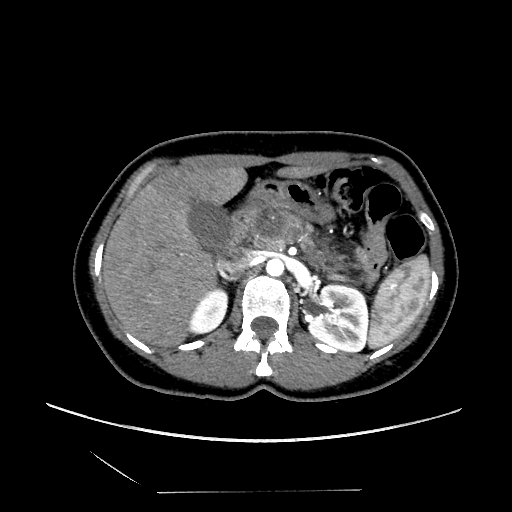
Picture 1: Arterial-phase CT, axial slice, soft-tissue window (W 300, L 70).
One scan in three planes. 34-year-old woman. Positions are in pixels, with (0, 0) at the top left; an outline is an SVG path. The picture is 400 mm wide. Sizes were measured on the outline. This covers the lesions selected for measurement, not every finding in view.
The picture shows a pancreatic head mass, 3.0 × 2.6 cm, mean 50 HU; outline M263 206H268L278 209L286 217L288 222L283 236L277 239H266L260 237L252 229L251 218L254 212Z.
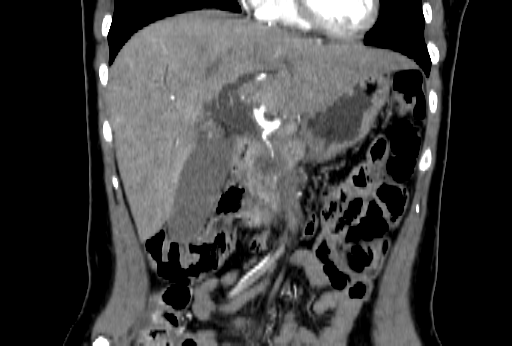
Picture 2: Coronal reformat of a contrast-enhanced CT (arterial phase), soft-tissue window (W 300, L 70).
A pancreatic head mass is seen (4.2 cm in long axis, mean 55 HU); outline M272 141H289L286 148L288 152L287 165L285 168L281 170L276 177L275 181L271 184H256L255 177L250 174L253 170L251 158L254 153L255 148Z.
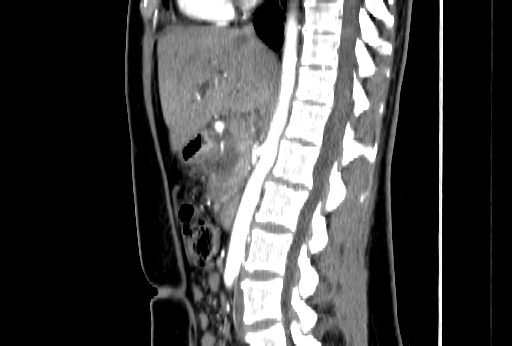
Picture 3: Sagittal reformat of a contrast-enhanced CT (arterial phase), soft-tissue window (W 300, L 70).
Pancreatic head mass: 3.6 × 2.6 cm, about 55 HU; outline M222 141H229L234 144L240 156L238 163L233 167L234 174L225 184L218 185L212 181L211 176L204 168V164L207 161L206 152L212 144H218Z.
In three dimensions the pancreatic head mass is 3.0 × 2.6 cm across and 3.5 cm from top to bottom, with a volume near 14 mL.
Tissue diagnosis of the pancreatic head mass: pancreatic ductal adenocarcinoma.